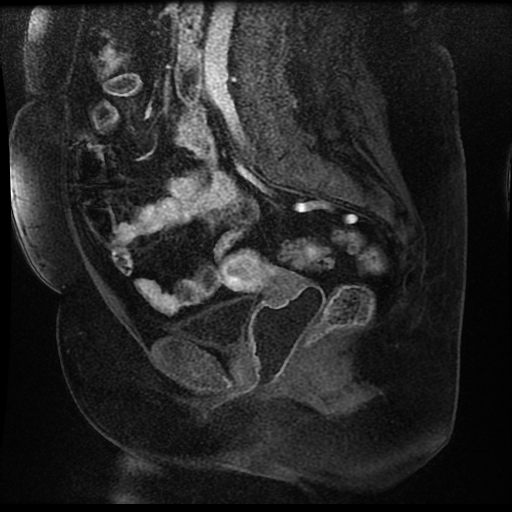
Sagittal slice of a post-contrast fat-suppressed T1-weighted MRI.
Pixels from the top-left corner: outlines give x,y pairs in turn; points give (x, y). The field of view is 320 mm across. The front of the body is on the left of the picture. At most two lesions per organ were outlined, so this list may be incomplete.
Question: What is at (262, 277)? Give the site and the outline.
Answer: Uterus with the tumor inside it, 3.5 cm in long axis; outline (253,249,272,264,275,273,268,285,260,290,237,291,227,287,221,278,221,261,235,251).
The tumor in the uterus proved to be endometrioid adenocarcinoma of the endometrium.